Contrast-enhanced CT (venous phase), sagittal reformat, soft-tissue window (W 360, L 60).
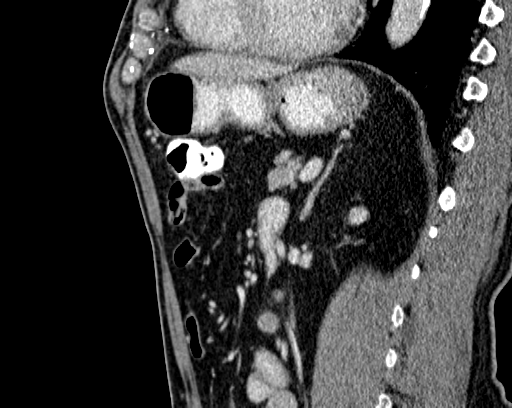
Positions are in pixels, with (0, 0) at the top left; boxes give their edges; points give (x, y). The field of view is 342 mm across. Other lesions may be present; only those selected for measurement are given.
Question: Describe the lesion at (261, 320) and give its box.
Answer: Para-aortic lymph node, 1.6 × 1.4 cm, about 85 HU; box (left=257, top=311, right=278, bottom=332).